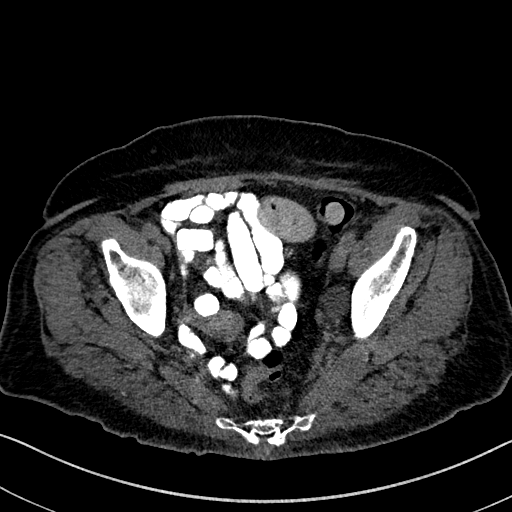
Picture 1: CT, axial slice, soft-tissue window.
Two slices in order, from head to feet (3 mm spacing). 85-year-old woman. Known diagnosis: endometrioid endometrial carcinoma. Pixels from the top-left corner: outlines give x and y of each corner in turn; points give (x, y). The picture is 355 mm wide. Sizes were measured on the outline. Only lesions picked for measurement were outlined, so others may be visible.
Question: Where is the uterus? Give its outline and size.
Answer: <outline>222 312 233 312 240 316 242 326 235 339 224 341 205 334 192 325 190 320 193 315 206 319</outline>, 37 × 21 mm.
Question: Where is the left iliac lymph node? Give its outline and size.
Answer: <outline>337 285 343 287 347 290 349 295 348 311 345 316 341 319 336 320 330 318 326 315 323 305 323 298 328 288</outline>, 25 × 18 mm.
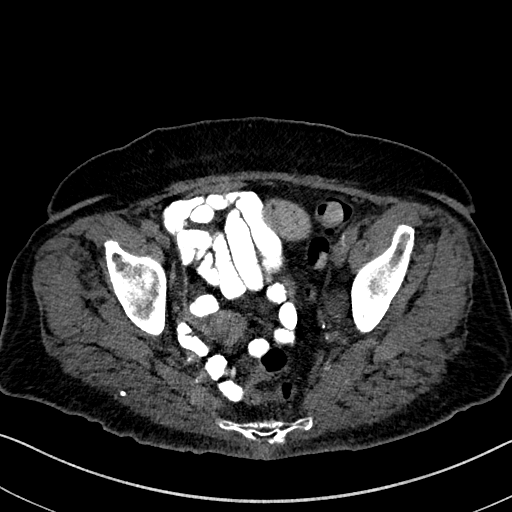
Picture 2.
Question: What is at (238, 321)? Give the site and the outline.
Answer: Uterus, 41 mm in long axis; <outline>227 310 242 315 247 323 237 341 228 346 189 322 189 318 193 316 205 318</outline>.
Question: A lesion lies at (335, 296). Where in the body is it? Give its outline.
Answer: Left iliac lymph node, 23 × 18 mm; <outline>333 288 339 288 347 292 349 297 349 308 347 315 341 320 337 320 331 318 326 313 325 308 325 296 326 293</outline>.